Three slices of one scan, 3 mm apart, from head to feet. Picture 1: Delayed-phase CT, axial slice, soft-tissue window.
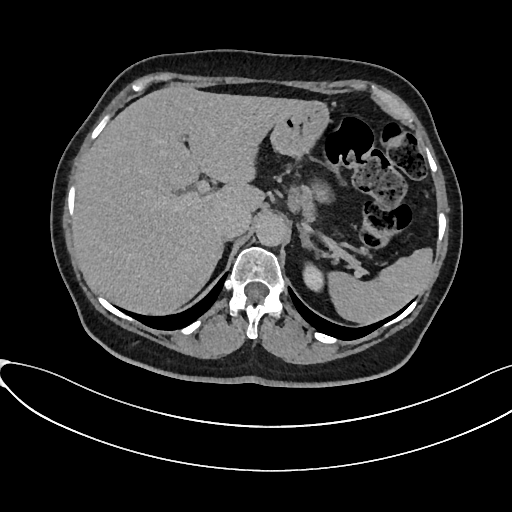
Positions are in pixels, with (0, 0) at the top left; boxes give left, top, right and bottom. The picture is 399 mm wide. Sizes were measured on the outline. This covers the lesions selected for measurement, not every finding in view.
- Lesion in the left adrenal gland: 12 × 6 mm; <box>300 233 308 246</box>
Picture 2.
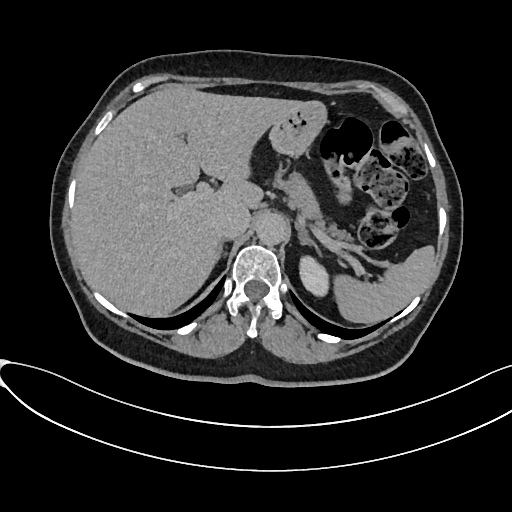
- Lesion in the left adrenal gland: 13 × 7 mm; <box>298 229 308 244</box>
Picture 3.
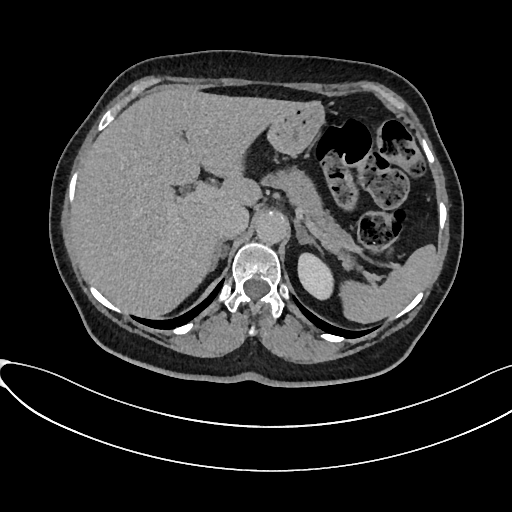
- Lesion in the left adrenal gland: 14 mm in long axis; <box>296 226 309 243</box>